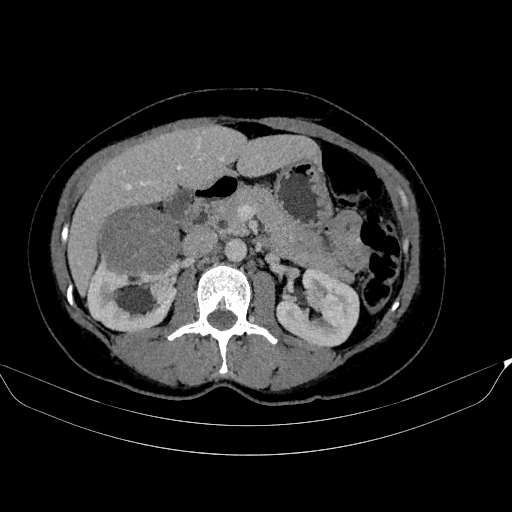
Picture 1: Venous-phase CT, axial slice, soft-tissue window (W 300, L 70).
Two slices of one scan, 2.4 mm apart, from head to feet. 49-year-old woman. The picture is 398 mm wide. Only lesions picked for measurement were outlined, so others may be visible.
Measured lesion:
- Tumor in the right kidney: 63 × 55 mm, mean 50 HU
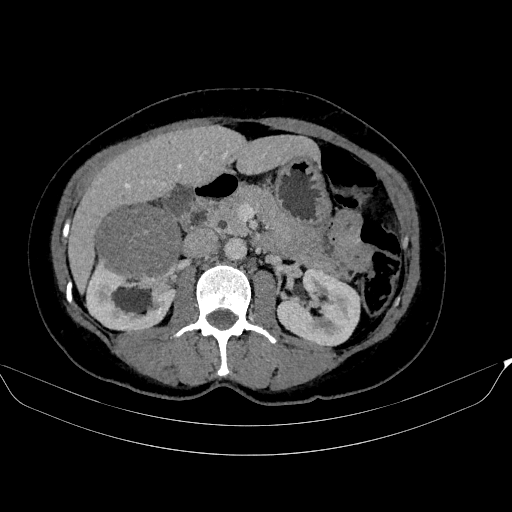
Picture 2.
- Tumor in the right kidney: 67 × 60 mm, mean 55 HU
Tissue diagnosis of the tumor in the right kidney: clear cell renal cell carcinoma.